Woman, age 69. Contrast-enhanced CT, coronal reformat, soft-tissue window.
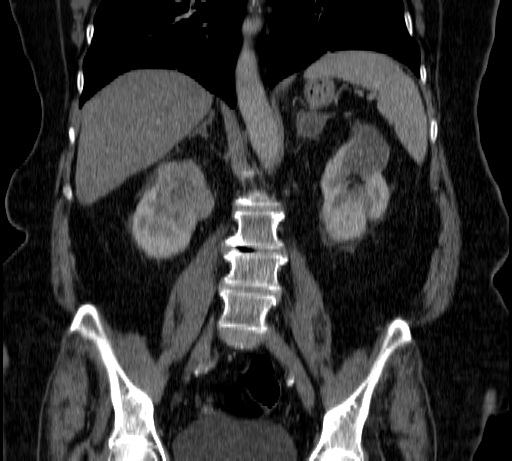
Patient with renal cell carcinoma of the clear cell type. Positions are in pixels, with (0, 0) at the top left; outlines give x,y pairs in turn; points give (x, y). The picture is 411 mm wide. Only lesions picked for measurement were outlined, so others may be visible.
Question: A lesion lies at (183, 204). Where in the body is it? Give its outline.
Answer: Tumor in the right kidney, 6.2 × 4.3 cm; outline (193,159,213,196,210,213,196,221,191,233,180,233,172,229,164,217,167,209,156,185,158,168,162,162).
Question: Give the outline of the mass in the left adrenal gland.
Answer: Outline (301,109,313,109,326,116,325,123,315,136,311,137,308,139,305,136,298,136,297,134,296,114), 2.8 × 2.4 cm.
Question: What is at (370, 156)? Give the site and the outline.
Answer: Left renal mass, 4.4 cm in long axis; outline (357,122,367,122,377,128,388,146,387,163,375,173,364,173,349,164,340,151,351,137).